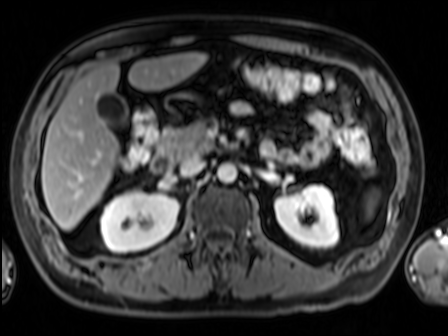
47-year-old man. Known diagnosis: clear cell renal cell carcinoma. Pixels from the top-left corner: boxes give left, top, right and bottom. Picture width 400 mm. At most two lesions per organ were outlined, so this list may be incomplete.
- Outer part of the mass in the right kidney: 19 × 15 mm; <box>127 194 147 210</box>
Axial slice of a post-contrast fat-suppressed T1-weighted MRI.